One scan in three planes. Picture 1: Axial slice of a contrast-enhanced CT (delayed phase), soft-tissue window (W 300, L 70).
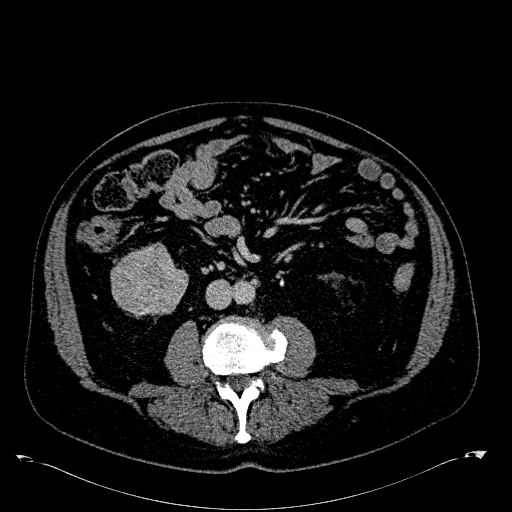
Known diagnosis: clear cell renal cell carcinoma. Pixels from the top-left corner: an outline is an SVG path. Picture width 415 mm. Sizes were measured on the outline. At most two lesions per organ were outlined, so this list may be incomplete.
A tumor in the right kidney is seen (64 × 58 mm, about 85 HU); outline M158 242L165 247L176 268L187 274L186 289L169 313L139 314L128 311L117 304L111 292L112 268L131 252Z.
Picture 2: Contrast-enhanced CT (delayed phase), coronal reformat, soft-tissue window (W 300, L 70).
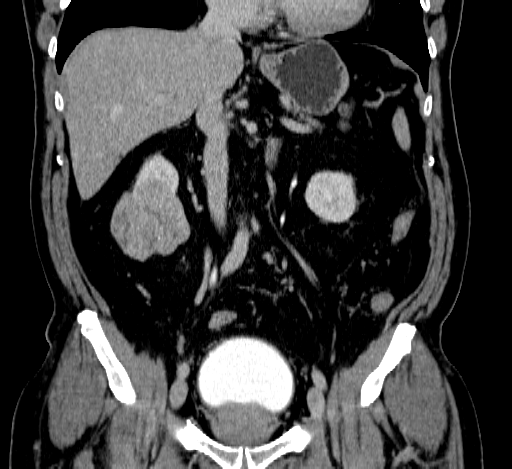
Tumor in the right kidney: 79 × 65 mm, averaging 90 HU; outline M159 166L171 175V179L177 181L175 194L188 222L189 235L170 253H153L140 261L124 253L111 230L112 216L119 197L124 193L132 191L136 180L148 177L149 173L154 172L155 167Z.
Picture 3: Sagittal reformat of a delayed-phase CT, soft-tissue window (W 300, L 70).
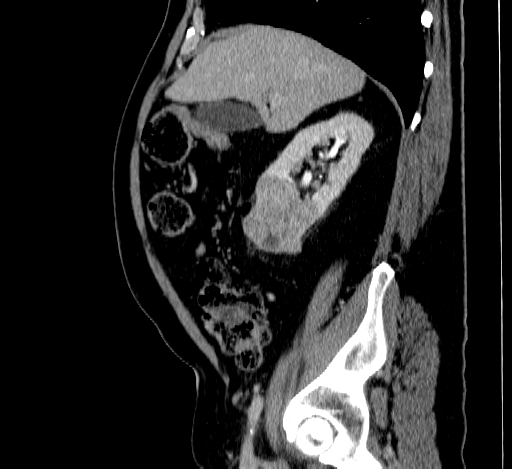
The picture shows a tumor in the right kidney, 72 × 63 mm, averaging 85 HU; outline M280 166L284 177L298 190L301 198L307 197L316 200L319 212L315 221L306 230L300 250L296 253L265 251L254 244L244 233V218L256 201L257 181Z.
In three dimensions the tumor in the right kidney is 65 × 58 mm across and 78 mm from top to bottom, with a volume near 120 mL.